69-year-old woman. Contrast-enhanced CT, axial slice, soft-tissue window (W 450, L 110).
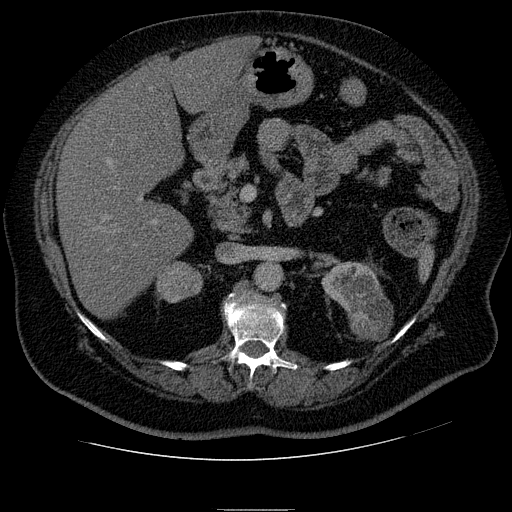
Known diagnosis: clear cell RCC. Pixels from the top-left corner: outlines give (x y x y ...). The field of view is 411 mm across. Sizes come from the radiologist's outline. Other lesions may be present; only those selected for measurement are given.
Tumor in the right kidney: 38 mm in long axis, mean 85 HU; outline (180 261 199 271 202 278 202 284 198 293 176 302 168 302 159 294 156 279 159 270 163 267). A mass in the left kidney is seen (44 × 37 mm, averaging 50 HU); outline (363 288 374 288 386 296 391 304 392 321 387 335 380 340 363 339 356 336 349 325 349 310 352 298).